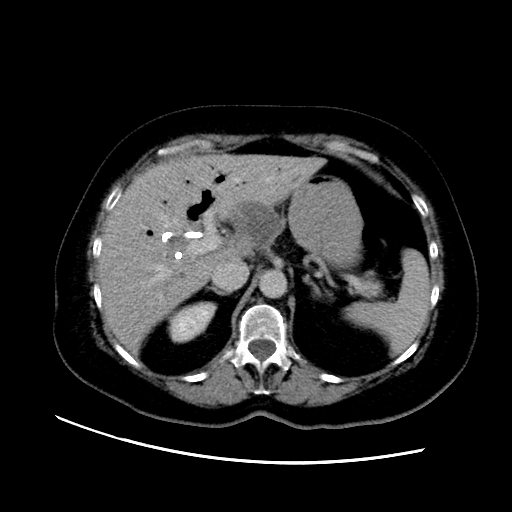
Contrast-enhanced CT, axial slice, soft-tissue window.
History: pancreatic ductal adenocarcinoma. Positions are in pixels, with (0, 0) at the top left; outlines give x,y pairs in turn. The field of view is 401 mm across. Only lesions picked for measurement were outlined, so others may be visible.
Selected for measurement: The picture shows a peripancreatic lymph node, 42 × 33 mm; outline (253,198,263,201,273,208,279,217,280,228,271,243,260,247,236,230,231,220,231,211,237,202).